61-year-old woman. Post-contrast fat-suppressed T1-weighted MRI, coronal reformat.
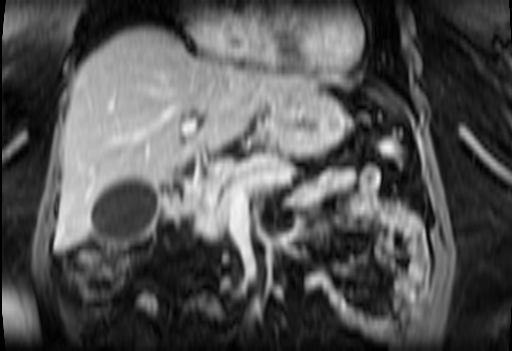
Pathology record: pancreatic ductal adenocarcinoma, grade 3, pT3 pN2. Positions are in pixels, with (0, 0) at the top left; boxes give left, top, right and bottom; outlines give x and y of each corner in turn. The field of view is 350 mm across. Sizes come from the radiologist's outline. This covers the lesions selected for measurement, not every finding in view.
A pancreatic head mass (part 1 of 2) is seen (25 mm in long axis); <outline>200 215 226 215 229 216 227 226 215 232 203 232 194 225 198 216</outline>. The picture shows a pancreatic head mass (part 2 of 2), 8 × 2 mm; <box>207 237 218 240</box>.